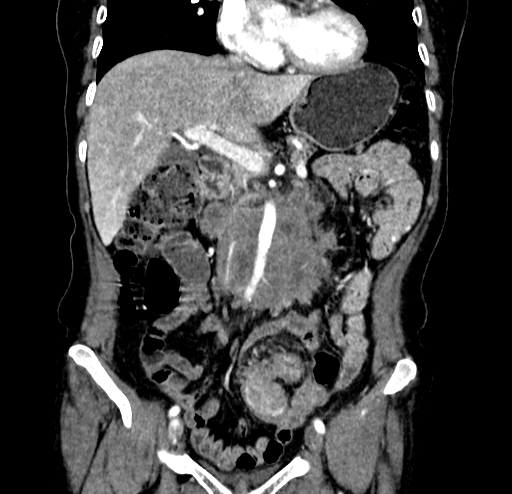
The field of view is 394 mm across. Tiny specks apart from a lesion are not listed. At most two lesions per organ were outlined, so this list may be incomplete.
FINDINGS:
1. The picture shows the edge of the pelvic mass, 22 × 8 mm.
2. Mass in the retroperitoneum: 98 mm in long axis.
3. The outer part of the retroperitoneal lesion is seen (8 × 4 mm).
Coronal reformat of a contrast-enhanced CT, soft-tissue window.